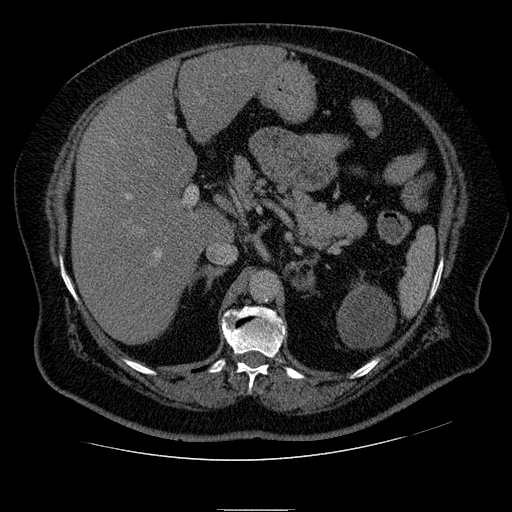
Picture 1: Axial slice of a contrast-enhanced CT, soft-tissue window (W 450, L 110).
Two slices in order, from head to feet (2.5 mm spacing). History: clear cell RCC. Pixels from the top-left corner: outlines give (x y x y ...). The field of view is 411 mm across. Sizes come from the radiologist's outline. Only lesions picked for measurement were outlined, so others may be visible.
- Mass in the left adrenal gland: 3.0 × 2.3 cm, mean 5 HU; outline (292 261 309 262 314 276 313 289 308 291 293 287 284 272 286 263)
- Left renal mass: 5.3 cm in long axis, mean 25 HU; outline (361 285 378 287 385 292 394 306 393 330 387 341 378 346 352 347 342 341 337 328 337 314 343 299 352 289)
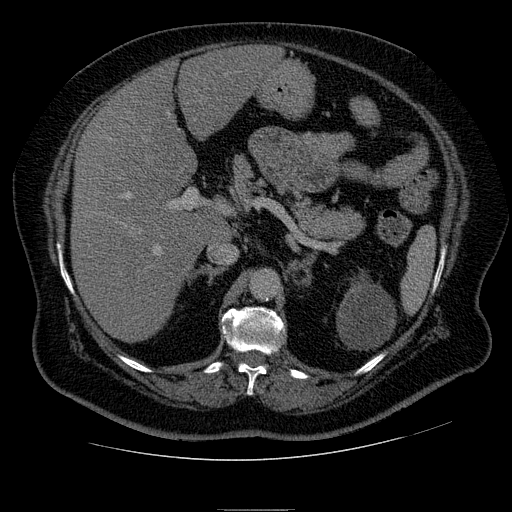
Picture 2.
- Mass in the left adrenal gland: 2.4 × 1.6 cm, averaging 10 HU; outline (292 260 297 260 303 263 312 276 311 283 304 286 294 283 289 273 288 263)
- Left renal mass: 5.5 × 4.8 cm, mean 25 HU; outline (374 284 384 289 393 301 396 311 394 328 381 344 369 348 349 347 343 343 337 330 340 302 346 291 355 285)